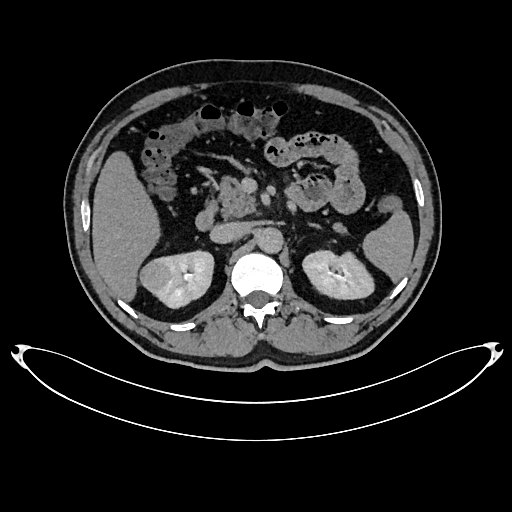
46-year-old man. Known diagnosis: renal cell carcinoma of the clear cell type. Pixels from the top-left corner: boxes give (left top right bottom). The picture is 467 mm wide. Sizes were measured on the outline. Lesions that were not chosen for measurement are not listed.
FINDINGS: Mass in the right kidney: 29 × 28 mm, mean 85 HU; box (140 262 170 291).
Delayed-phase CT, axial slice, soft-tissue window (W 350, L 50).